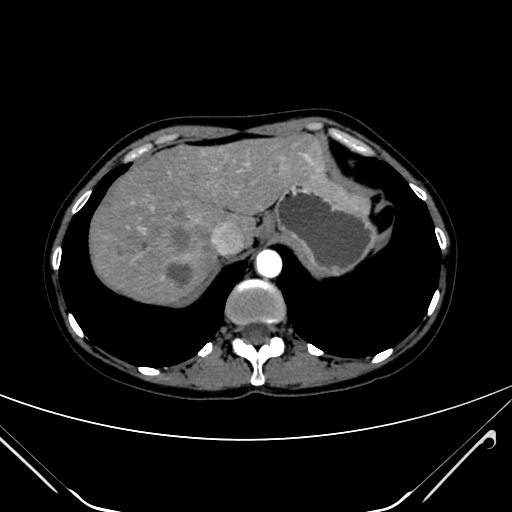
Picture 1: Contrast-enhanced CT, axial slice, soft-tissue window.
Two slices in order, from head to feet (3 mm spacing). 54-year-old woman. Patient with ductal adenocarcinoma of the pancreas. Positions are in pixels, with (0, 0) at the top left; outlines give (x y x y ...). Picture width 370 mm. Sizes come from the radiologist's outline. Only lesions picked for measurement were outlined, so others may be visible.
- Hepatic lesion: 2.5 × 2.2 cm; outline (171 259 184 259 190 261 194 265 195 269 195 274 192 283 189 286 183 288 176 288 168 285 164 280 162 275 162 269 166 261)
- Hepatic mass: 2.5 × 2.4 cm; outline (182 221 187 222 193 225 195 229 196 246 189 253 176 254 167 245 166 231 168 226 173 223)
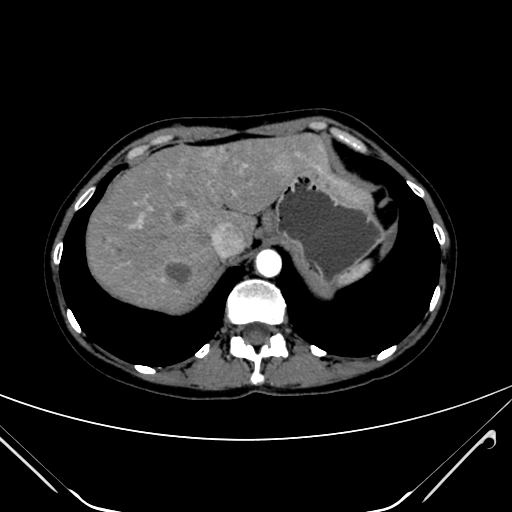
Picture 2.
- Hepatic lesion: 2.3 × 2.2 cm; outline (174 259 183 259 188 261 193 269 193 276 191 283 183 287 174 287 168 285 163 276 163 268 166 262)
- Edge of the hepatic mass: 1.4 × 1.3 cm; outline (185 229 190 234 190 242 186 246 178 246 173 241 173 235 175 232)